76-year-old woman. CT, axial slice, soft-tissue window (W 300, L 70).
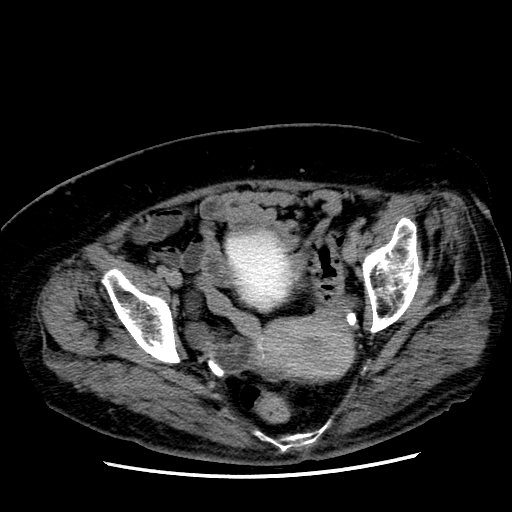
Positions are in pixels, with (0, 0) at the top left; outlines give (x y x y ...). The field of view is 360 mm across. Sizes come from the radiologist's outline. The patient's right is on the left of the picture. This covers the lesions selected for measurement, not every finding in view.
- Endometrial mass: 2.1 cm in long axis, about 75 HU; outline (307 332 314 332 326 339 328 344 328 351 324 356 320 357 314 356 308 353 302 347 301 339)
The endometrial mass proved to be endometrioid adenocarcinoma of the endometrium.